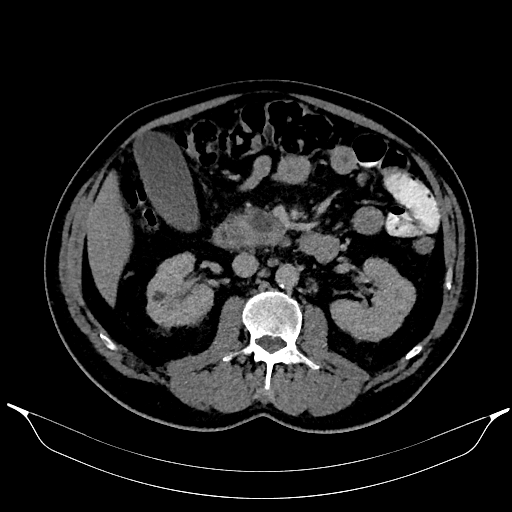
Picture 1: Axial slice of a contrast-enhanced CT, soft-tissue window (W 300, L 70), mean of 3 thin slices.
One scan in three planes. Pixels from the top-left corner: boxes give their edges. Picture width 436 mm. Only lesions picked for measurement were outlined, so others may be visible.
FINDINGS: A mass in the head of the pancreas is seen (33 mm in long axis, about 25 HU); box (left=248, top=209, right=285, bottom=233).
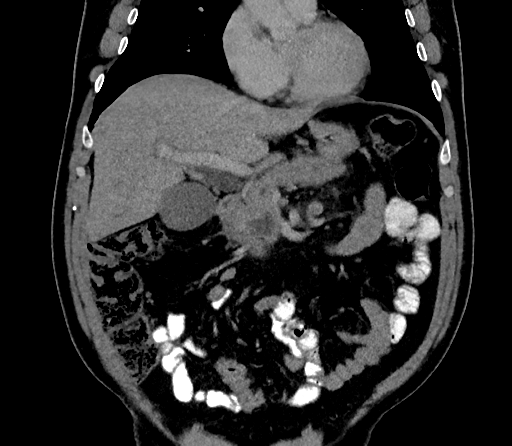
Picture 2: Coronal reformat of a contrast-enhanced CT, soft-tissue window (W 300, L 70).
FINDINGS: Mass in the head of the pancreas: 30 × 20 mm, mean 25 HU; box (left=247, top=212, right=282, bottom=235).
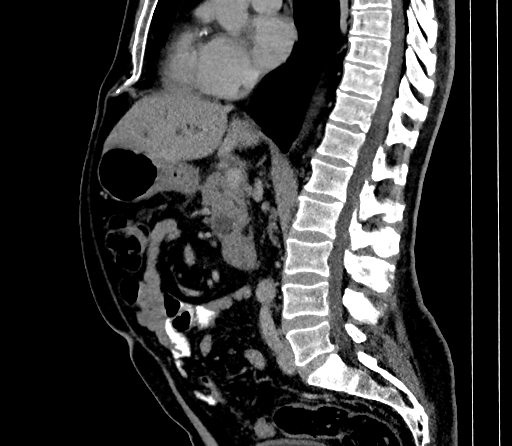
Picture 3: Contrast-enhanced CT, sagittal reformat, soft-tissue window (W 300, L 70).
FINDINGS: A mass in the head of the pancreas is seen (25 × 19 mm, about 20 HU); box (left=210, top=212, right=236, bottom=235).
Over the whole scan the mass in the head of the pancreas measures 34 × 19 × 20 mm (long axis, short axis, height), about 6.3 mL.
IMPRESSION: The mass in the head of the pancreas proved to be ductal adenocarcinoma of the pancreas.